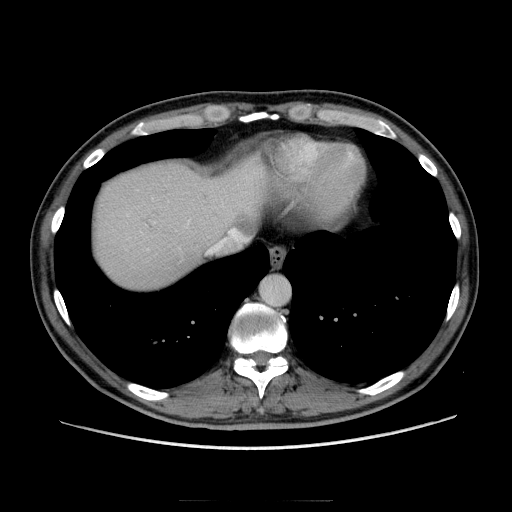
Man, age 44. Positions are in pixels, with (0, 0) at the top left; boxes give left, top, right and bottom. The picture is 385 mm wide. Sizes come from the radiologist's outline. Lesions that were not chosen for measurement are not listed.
Hepatic lesion: 1.6 × 1.3 cm, mean 70 HU; <box>235 214 252 233</box>.
Contrast-enhanced CT, axial slice, soft-tissue window (W 360, L 60).